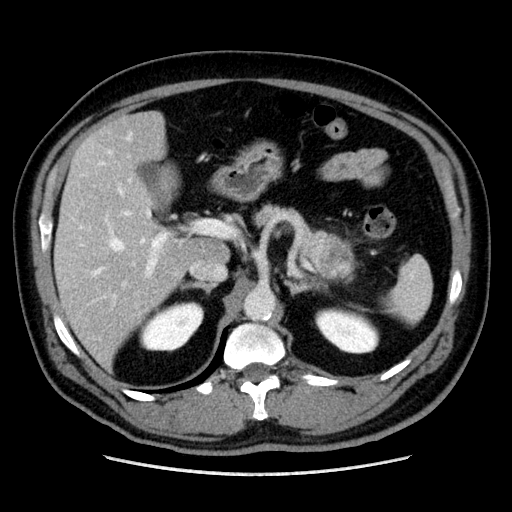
Picture 1: Axial slice of a CT, soft-tissue window (W 360, L 60).
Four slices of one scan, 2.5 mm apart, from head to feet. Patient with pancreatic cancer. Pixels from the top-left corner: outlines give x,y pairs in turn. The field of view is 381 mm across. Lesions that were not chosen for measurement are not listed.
FINDINGS: Mass in the pancreas: 3.1 × 2.3 cm, mean 80 HU; outline (329,234,338,238,348,247,350,259,339,264,331,274,323,275,319,270,318,260).
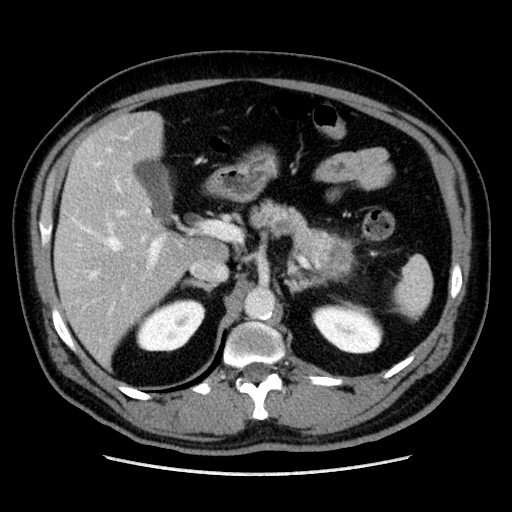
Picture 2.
FINDINGS: The picture shows a mass in the pancreas, 3.1 cm in long axis, mean 75 HU; outline (332,237,340,238,347,243,349,248,350,260,348,267,342,275,325,276,319,272,319,265,328,251).
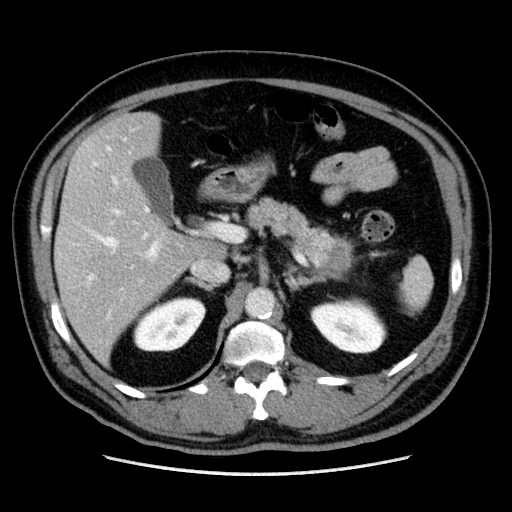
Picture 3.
FINDINGS: The picture shows a mass in the pancreas, 3.1 × 1.9 cm, mean 70 HU; outline (337,240,344,240,350,246,351,261,348,270,339,276,332,277,320,273,319,267,325,261,335,242).
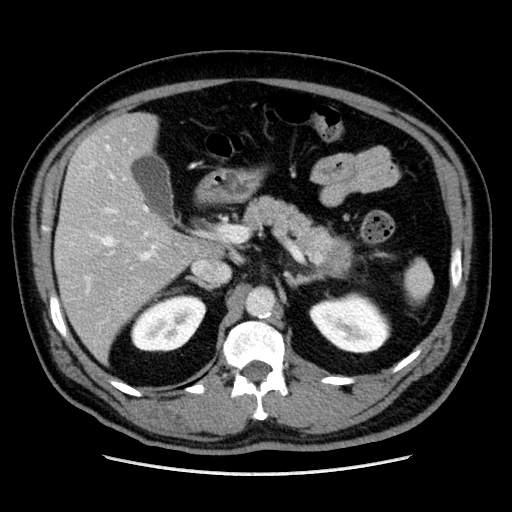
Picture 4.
FINDINGS: Mass in the pancreas: 2.9 × 2.2 cm, averaging 75 HU; outline (336,240,342,240,347,242,349,247,350,267,345,273,337,276,327,275,321,269,320,263,322,257,331,243).